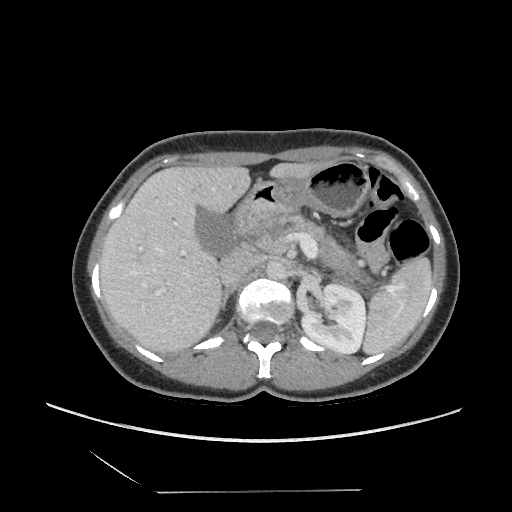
Axial slice of a venous-phase CT, soft-tissue window (W 400, L 40).
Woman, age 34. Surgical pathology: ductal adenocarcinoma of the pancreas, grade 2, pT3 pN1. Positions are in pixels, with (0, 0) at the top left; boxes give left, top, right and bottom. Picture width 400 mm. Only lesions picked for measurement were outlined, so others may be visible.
Measured lesion: A mass in the head of the pancreas is seen (25 × 22 mm, mean 70 HU); <box>259 210 285 240</box>.